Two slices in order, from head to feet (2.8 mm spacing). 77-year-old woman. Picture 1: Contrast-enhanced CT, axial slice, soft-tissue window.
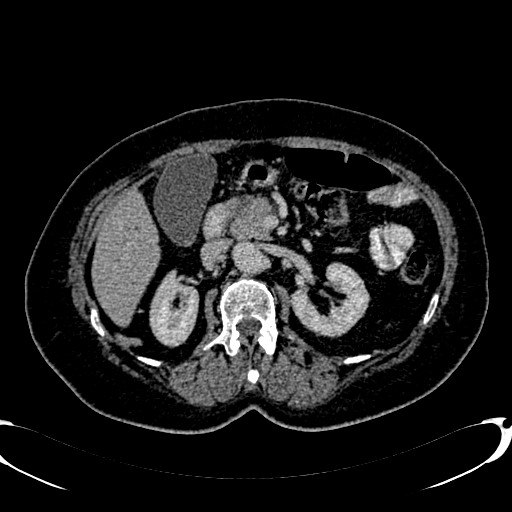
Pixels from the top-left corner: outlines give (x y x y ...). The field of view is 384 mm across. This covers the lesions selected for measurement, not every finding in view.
FINDINGS: Mass in the head of the pancreas: 26 × 21 mm; outline (242 193 254 194 265 205 264 216 255 220 244 220 238 217 233 211 233 204 235 199).
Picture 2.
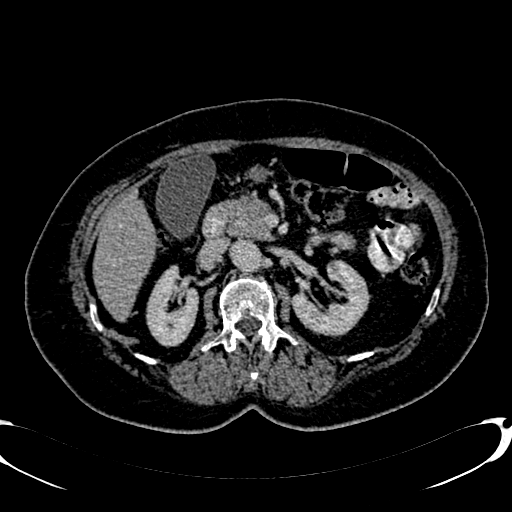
FINDINGS: A mass in the head of the pancreas is seen (28 × 19 mm); outline (239 196 253 196 267 204 267 212 264 217 255 220 245 220 237 216 233 212 232 210 232 204 234 199).
IMPRESSION: Pathology of the mass in the head of the pancreas: ductal adenocarcinoma of the pancreas.